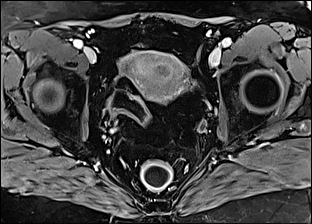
Picture 1: Post-contrast fat-suppressed T1-weighted MRI, axial slice. 279 mm wide.
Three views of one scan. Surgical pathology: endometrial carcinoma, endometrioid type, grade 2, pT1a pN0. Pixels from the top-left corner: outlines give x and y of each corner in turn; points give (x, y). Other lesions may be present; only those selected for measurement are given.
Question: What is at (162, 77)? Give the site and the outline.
Answer: Uterus with the tumor inside it, 68 × 46 mm; <outline>132 50 167 52 189 68 189 84 184 92 167 104 144 98 129 77 119 75 118 58</outline>.
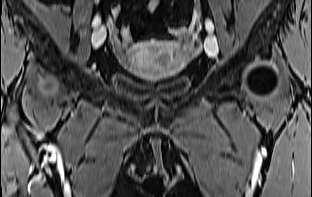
Picture 2: Coronal reformat of a post-contrast fat-suppressed T1-weighted MRI. 279 mm wide.
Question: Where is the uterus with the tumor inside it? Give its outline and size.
Answer: <outline>140 40 178 40 188 47 191 55 186 66 179 73 152 82 128 71 118 59 131 43</outline>, 66 × 38 mm.
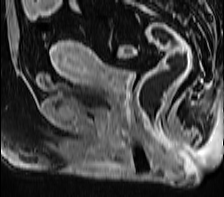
Picture 3: Sagittal reformat of a post-contrast fat-suppressed T1-weighted MRI. 200 mm wide.
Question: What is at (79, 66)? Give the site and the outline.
Answer: Uterus with the tumor inside it, 75 × 36 mm; <outline>59 40 77 40 90 47 102 62 128 75 124 84 73 84 52 67 49 49</outline>.
In three dimensions the uterus with the tumor inside it is 72 × 46 × 40 mm (long axis, short axis, height), with a volume near 70 mL.